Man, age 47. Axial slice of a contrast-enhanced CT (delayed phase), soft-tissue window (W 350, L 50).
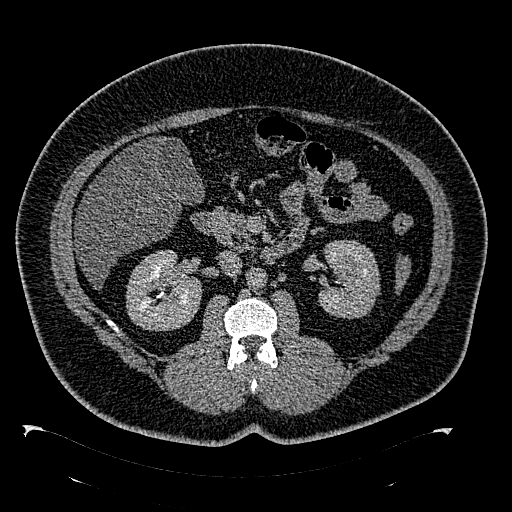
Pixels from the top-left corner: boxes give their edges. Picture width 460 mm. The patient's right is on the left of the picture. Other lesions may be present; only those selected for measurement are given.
- Left renal mass: 26 × 24 mm; box (left=333, top=254, right=361, bottom=280)
The left renal mass proved to be renal cell carcinoma of the clear cell type.